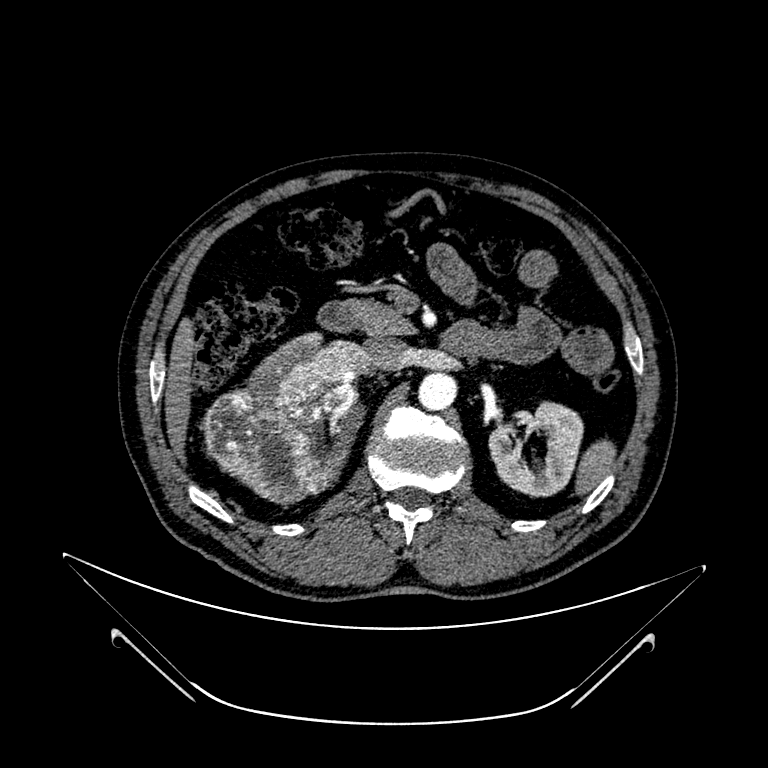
Picture 1: Arterial-phase CT, axial slice, soft-tissue window (W 300, L 70).
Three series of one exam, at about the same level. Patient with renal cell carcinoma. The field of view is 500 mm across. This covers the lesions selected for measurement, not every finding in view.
Outlined region in the right kidney: 120 mm in long axis, about 75 HU.
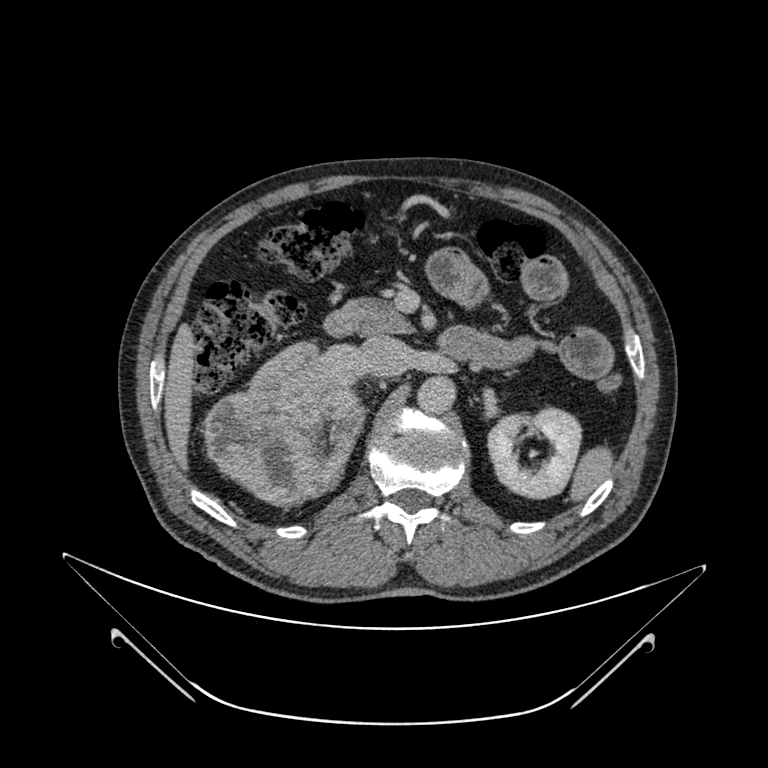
Picture 2: Axial slice of a venous-phase CT, soft-tissue window (W 400, L 50).
The picture shows the outlined region in the right kidney, 120 × 89 mm, averaging 65 HU.
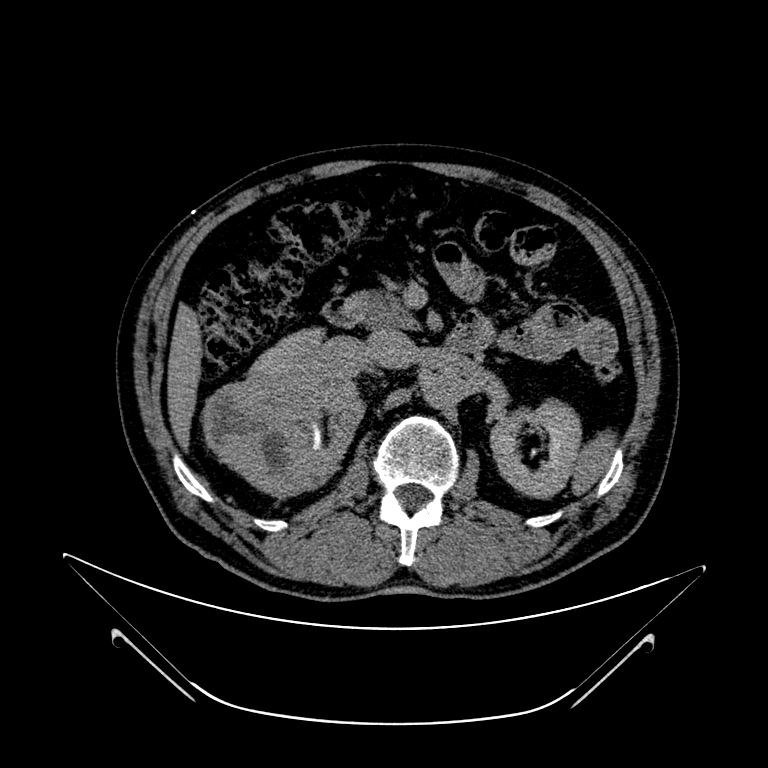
Picture 3: Axial slice of a delayed-phase CT, soft-tissue window (W 300, L 70), mean of 3 thin slices.
The outlined region in the right kidney is seen (120 × 90 mm, about 55 HU).
Mean attenuation of the outlined region in the right kidney: 75 HU on picture 1 (arterial phase), 65 HU on picture 2 (venous phase) and 55 HU on picture 3 (delayed phase).